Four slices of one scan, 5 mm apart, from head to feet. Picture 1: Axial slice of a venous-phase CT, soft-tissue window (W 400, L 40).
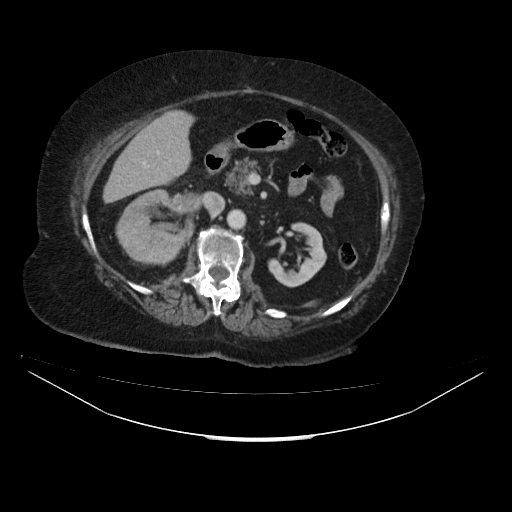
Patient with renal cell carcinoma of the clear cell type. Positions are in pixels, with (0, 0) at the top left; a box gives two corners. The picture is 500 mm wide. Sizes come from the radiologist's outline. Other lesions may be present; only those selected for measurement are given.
- Outlined region in the right kidney: 66 mm in long axis, averaging 70 HU; box x1=117 y1=204 x2=179 y2=264
- Venous tumor thrombus: 35 mm in long axis, about 55 HU; box x1=167 y1=193 x2=202 y2=214
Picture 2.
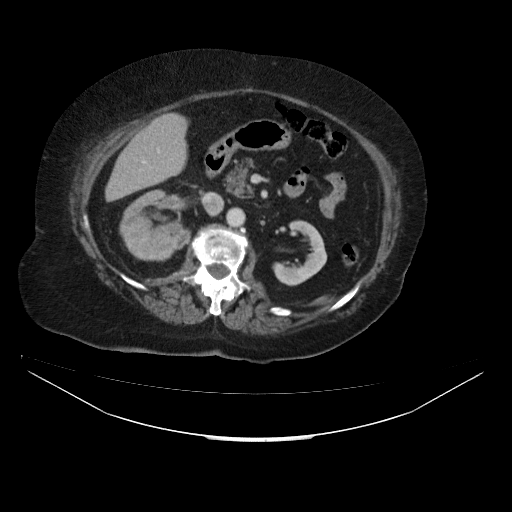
- Outer part of the outlined region in the right kidney: 60 mm in long axis; box x1=119 y1=213 x2=176 y2=260
- Edge of the venous tumor thrombus: 27 mm in long axis; box x1=157 y1=195 x2=184 y2=210
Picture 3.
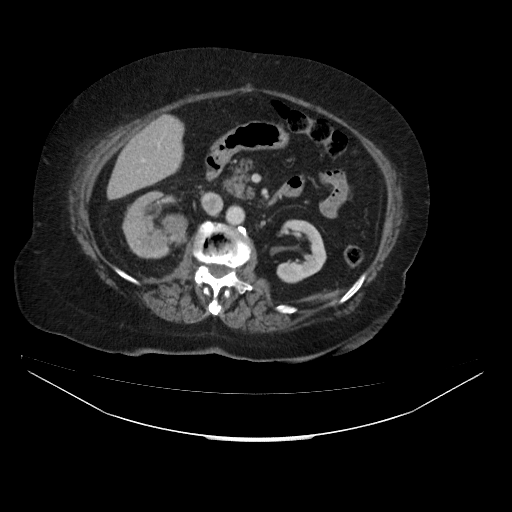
- Edge of the outlined region in the right kidney: 53 mm in long axis; box x1=122 y1=216 x2=169 y2=257
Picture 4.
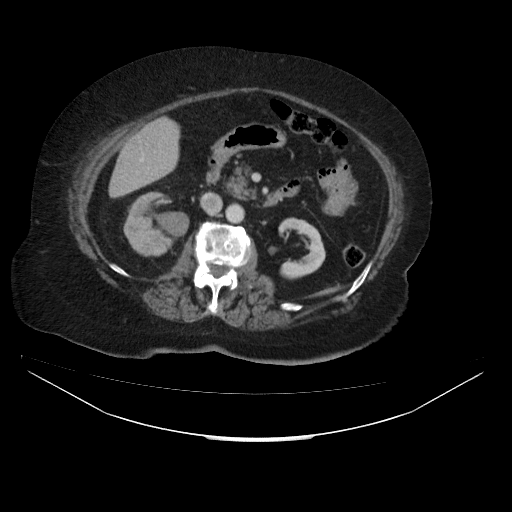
- Edge of the outlined region in the right kidney: 48 mm in long axis; box x1=123 y1=217 x2=166 y2=255